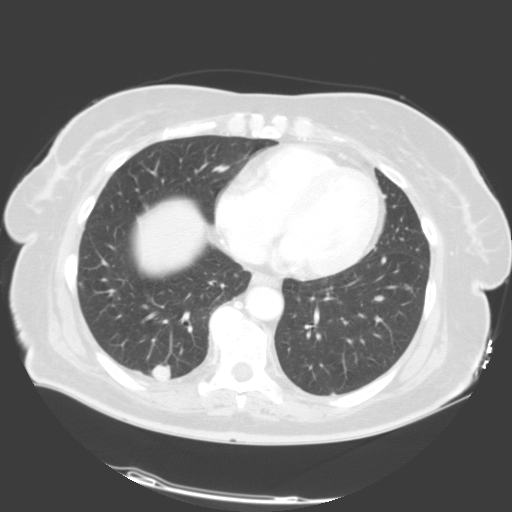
Picture 1: CT, axial slice through the chest, lung window (W 1500, L −600), mean of 3 thin slices.
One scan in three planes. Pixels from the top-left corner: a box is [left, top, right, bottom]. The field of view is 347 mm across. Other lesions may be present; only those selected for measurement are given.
Measured lesion: A lesion in the right lung is seen (13 × 12 mm); box [152, 365, 170, 381].
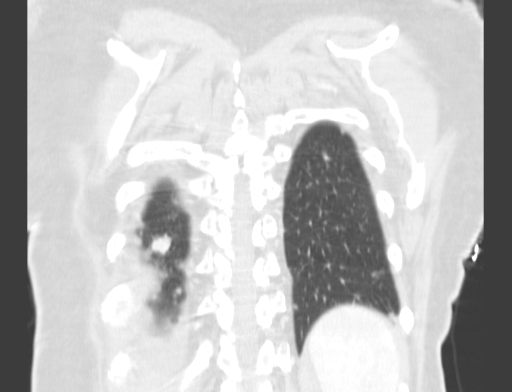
Picture 2: Coronal reformat of a CT, lung window (W 1500, L −600).
Lesion in the right lung: 16 × 13 mm; box [152, 236, 171, 255].
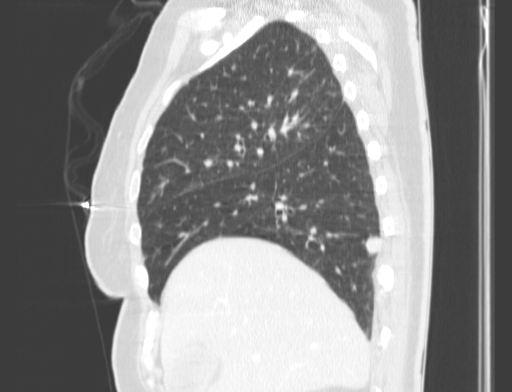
Picture 3: Sagittal reformat of a CT, lung window.
The picture shows a lesion in the right lung, 14 × 11 mm; box [365, 236, 381, 255].
In three dimensions the lesion in the right lung is 13 × 12 mm across and 14 mm from top to bottom, with a volume near 1.1 mL.